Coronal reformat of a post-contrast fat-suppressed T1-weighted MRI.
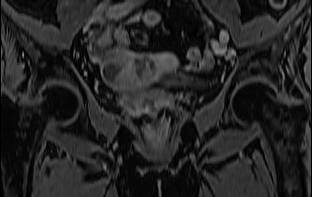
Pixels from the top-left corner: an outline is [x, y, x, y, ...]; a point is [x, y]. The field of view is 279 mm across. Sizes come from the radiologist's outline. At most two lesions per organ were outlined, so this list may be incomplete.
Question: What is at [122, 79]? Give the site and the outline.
Answer: Uterus (wall and tumor together), 79 × 68 mm; outline [109, 47, 124, 47, 141, 54, 172, 52, 177, 56, 176, 68, 152, 84, 179, 97, 160, 109, 155, 101, 144, 103, 146, 109, 151, 111, 141, 115, 129, 115, 118, 104, 120, 94, 102, 79, 100, 64, 104, 52, 111, 50].
The tumor in the uterus proved to be endometrial carcinoma, endometrioid type.